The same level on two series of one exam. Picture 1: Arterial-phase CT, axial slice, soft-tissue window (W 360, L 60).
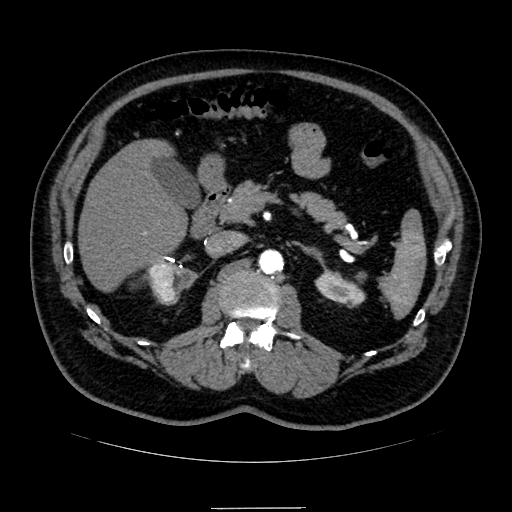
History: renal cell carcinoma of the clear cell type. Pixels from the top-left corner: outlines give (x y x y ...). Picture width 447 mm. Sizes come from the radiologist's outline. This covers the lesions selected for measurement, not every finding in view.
- Edge of the right renal mass: 19 mm in long axis; outline (143 274 146 276 146 281 143 287 133 289 128 287 128 282 132 278)
- Region outlined for the mass in the right kidney: outline (157 264 165 264 170 267 172 271 173 276 172 287 174 293 173 298 171 300 163 300 153 287 153 280 150 274 150 270 152 266)
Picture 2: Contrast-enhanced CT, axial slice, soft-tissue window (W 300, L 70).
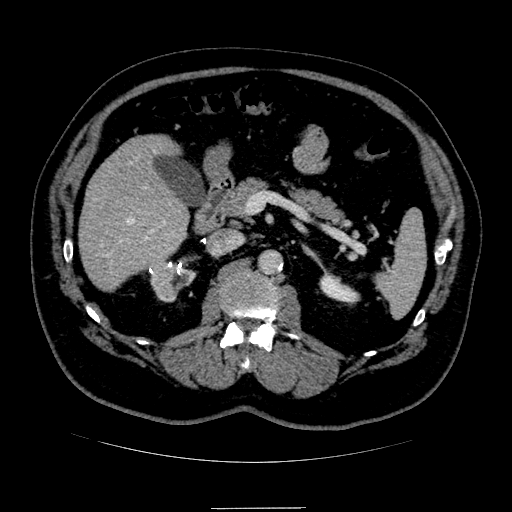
- Region outlined for the mass in the right kidney: outline (159 266 166 266 171 271 171 281 173 294 172 298 169 299 161 297 153 286 153 276 156 268)